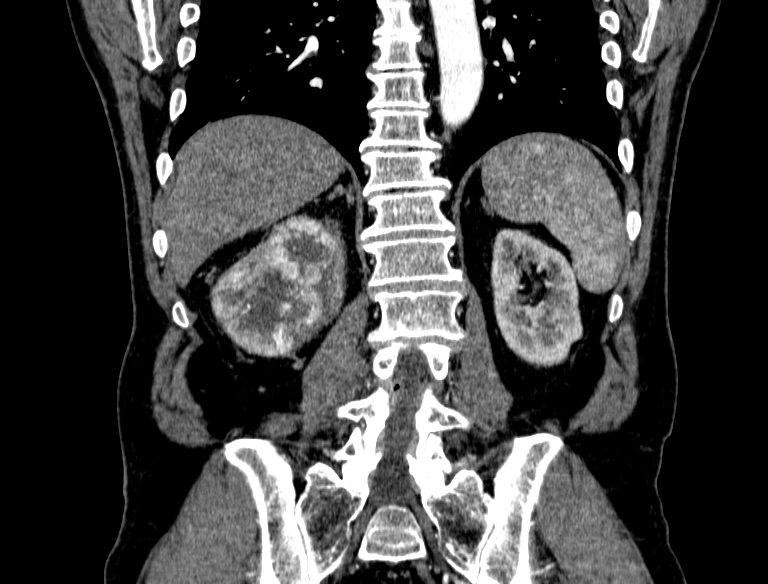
TECHNIQUE: Coronal reformat of a contrast-enhanced CT (arterial phase), soft-tissue window (W 300, L 70).
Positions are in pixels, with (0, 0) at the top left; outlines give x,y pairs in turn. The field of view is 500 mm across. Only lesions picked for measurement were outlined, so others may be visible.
FINDINGS:
1. Outlined region in the right kidney: 10.4 × 7.2 cm, about 75 HU; outline (291,215,332,218,338,223,337,226,344,237,344,260,347,281,343,302,338,313,307,342,292,352,271,357,250,354,233,342,214,316,211,293,225,269,242,255,267,237,271,226).
2. The picture shows a left renal mass, 2.1 × 1.9 cm, about 75 HU; outline (547,292,553,292,553,299,556,303,562,310,557,319,541,319,531,312,538,305).